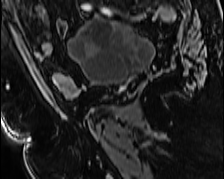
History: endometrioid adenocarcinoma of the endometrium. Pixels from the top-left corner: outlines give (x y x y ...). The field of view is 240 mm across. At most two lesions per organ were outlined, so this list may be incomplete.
FINDINGS: A right ovarian mass is seen (9.5 cm in long axis); outline (92 19 107 19 130 26 150 41 155 53 145 70 128 72 123 79 114 83 95 85 68 55 67 45 84 22).
Sagittal reformat of a post-contrast fat-suppressed T1-weighted MRI.